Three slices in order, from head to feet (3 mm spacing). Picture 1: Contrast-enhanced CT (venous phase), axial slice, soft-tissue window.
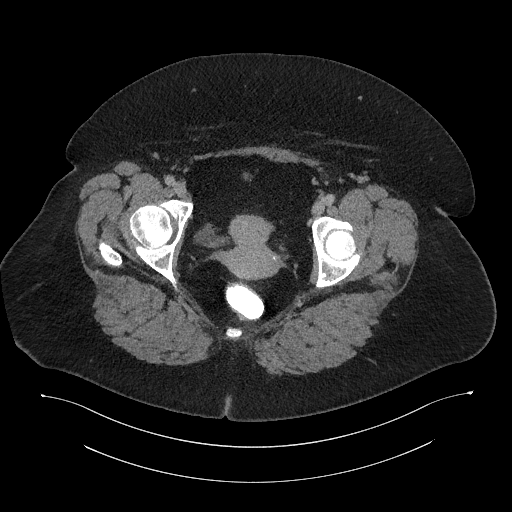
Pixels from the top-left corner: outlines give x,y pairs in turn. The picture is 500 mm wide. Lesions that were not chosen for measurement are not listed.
The picture shows the uterus with the tumor inside it, 6.7 × 6.1 cm; outline (244,214,261,217,271,223,272,230,266,245,281,256,283,263,271,275,258,279,234,274,218,256,219,252,233,247,229,225,235,218).
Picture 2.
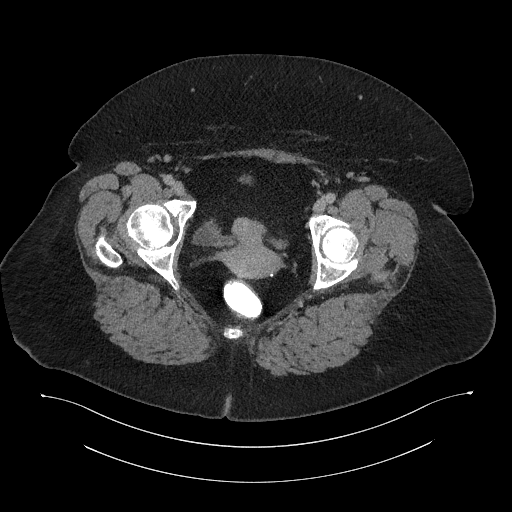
The uterus with the tumor inside it is seen (6.5 cm in long axis); outline (248,218,264,225,265,231,261,241,266,248,282,258,281,268,264,277,246,278,233,273,220,261,219,252,239,245,232,229,236,219).
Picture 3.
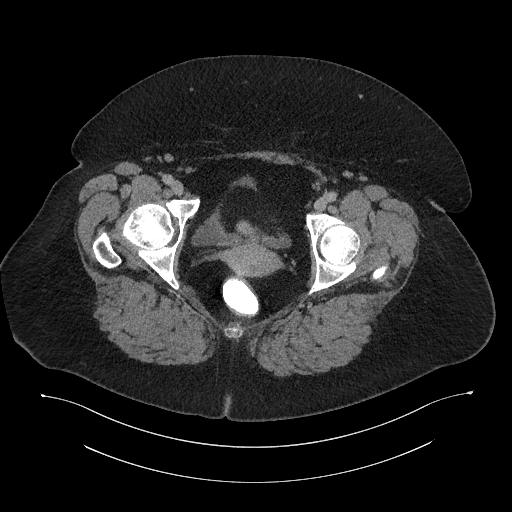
Uterus with the tumor inside it: 6.5 × 5.3 cm; outline (246,220,256,230,261,245,275,253,283,266,260,276,245,276,235,272,219,258,219,253,247,242,247,237,236,229,238,221).
Tissue diagnosis of the tumor in the uterus: endometrioid adenocarcinoma of the endometrium.